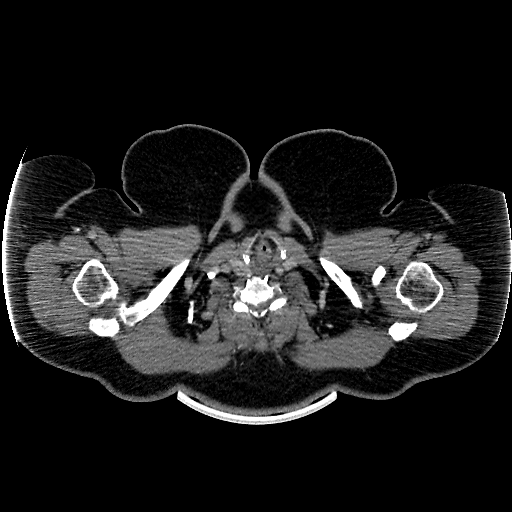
Picture 1: Axial slice of a venous-phase CT, soft-tissue window (W 360, L 60).
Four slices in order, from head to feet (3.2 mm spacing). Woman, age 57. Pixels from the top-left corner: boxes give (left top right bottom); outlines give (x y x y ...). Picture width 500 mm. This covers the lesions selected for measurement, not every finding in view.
Edge of the thyroid lesion: 14 mm in long axis; box (230 258 242 270).
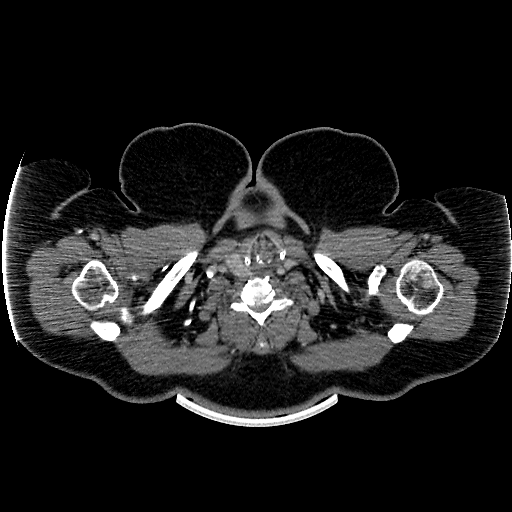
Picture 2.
The outer part of the thyroid lesion is seen (21 × 15 mm); outline (232 254 238 254 242 262 242 271 239 274 233 274 226 264 227 257).
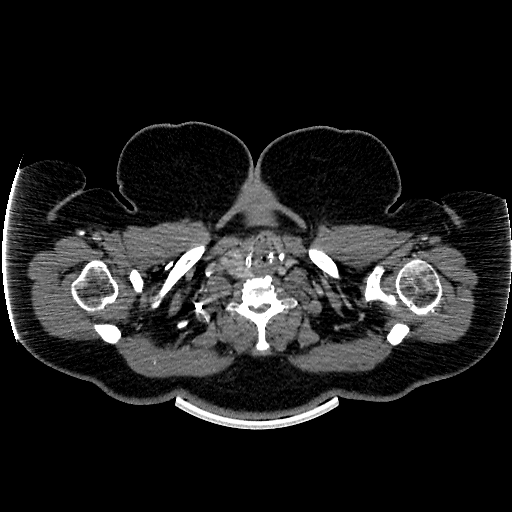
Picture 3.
Thyroid lesion: 28 × 22 mm; outline (234 249 239 250 241 253 243 262 243 270 242 273 239 276 234 276 230 274 220 261 220 258 223 254).
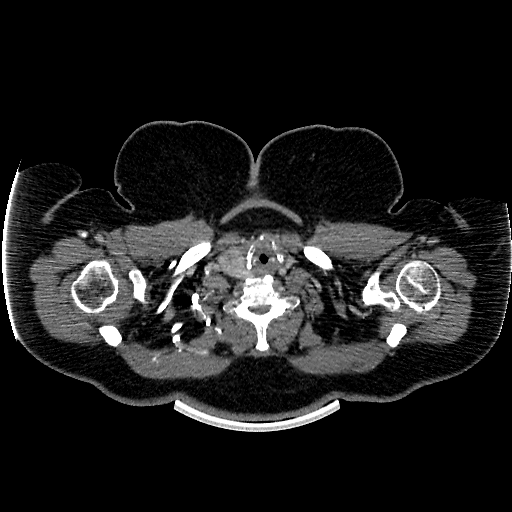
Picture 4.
Thyroid lesion: 30 mm in long axis; outline (232 249 237 249 241 251 244 262 244 272 242 277 233 277 223 271 219 262 219 256 222 253).